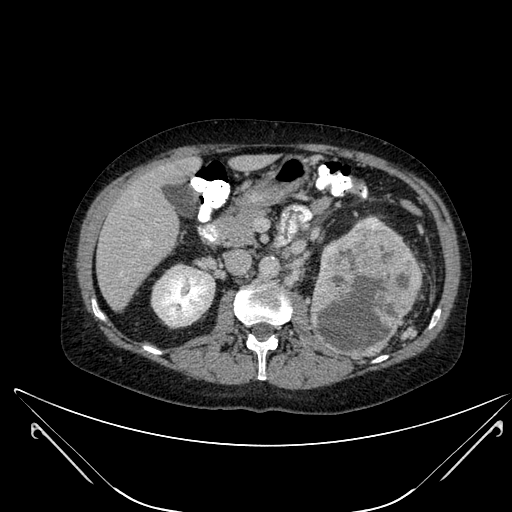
Axial slice of a contrast-enhanced CT (venous phase), soft-tissue window (W 350, L 50).
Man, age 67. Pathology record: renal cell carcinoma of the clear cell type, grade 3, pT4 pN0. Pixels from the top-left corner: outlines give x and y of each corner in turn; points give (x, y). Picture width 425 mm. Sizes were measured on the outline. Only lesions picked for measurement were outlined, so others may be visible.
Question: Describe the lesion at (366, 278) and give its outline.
Answer: Left renal mass, 112 mm in long axis; <outline>357 227 385 227 400 236 420 269 422 278 416 296 388 340 375 354 350 355 333 351 317 337 310 321 313 291 322 254 328 245</outline>.